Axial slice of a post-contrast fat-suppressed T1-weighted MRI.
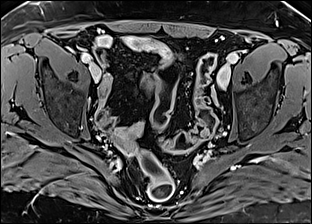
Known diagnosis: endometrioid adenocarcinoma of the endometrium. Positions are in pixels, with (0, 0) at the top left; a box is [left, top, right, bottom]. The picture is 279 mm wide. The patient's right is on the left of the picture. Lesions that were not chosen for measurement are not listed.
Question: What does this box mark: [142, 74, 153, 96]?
Answer: Outer part of the uterus, 21 mm in long axis.